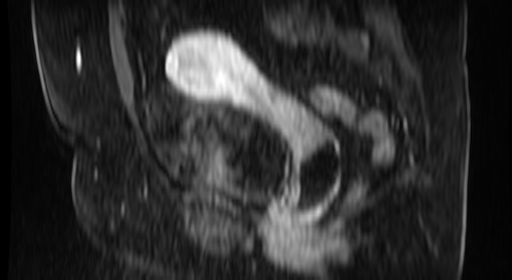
Post-contrast fat-suppressed T1-weighted MRI, sagittal reformat.
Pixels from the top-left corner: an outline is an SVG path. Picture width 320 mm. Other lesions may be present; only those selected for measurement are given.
The picture shows an endometrial mass, 4.2 × 2.6 cm; outline M187 41H197L217 69L220 82L218 87L223 94L202 95L188 91L178 83L172 72L177 45Z.
Pathology of the endometrial mass: endometrioid adenocarcinoma of the endometrium.